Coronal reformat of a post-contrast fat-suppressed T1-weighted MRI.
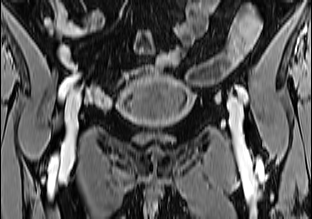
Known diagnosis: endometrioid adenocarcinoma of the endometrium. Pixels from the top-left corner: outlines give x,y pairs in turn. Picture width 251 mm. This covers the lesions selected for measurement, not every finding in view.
The picture shows the uterus with the tumor inside it, 6.3 cm in long axis; outline (142,75,170,75,195,96,184,116,167,126,134,123,118,108,119,97).